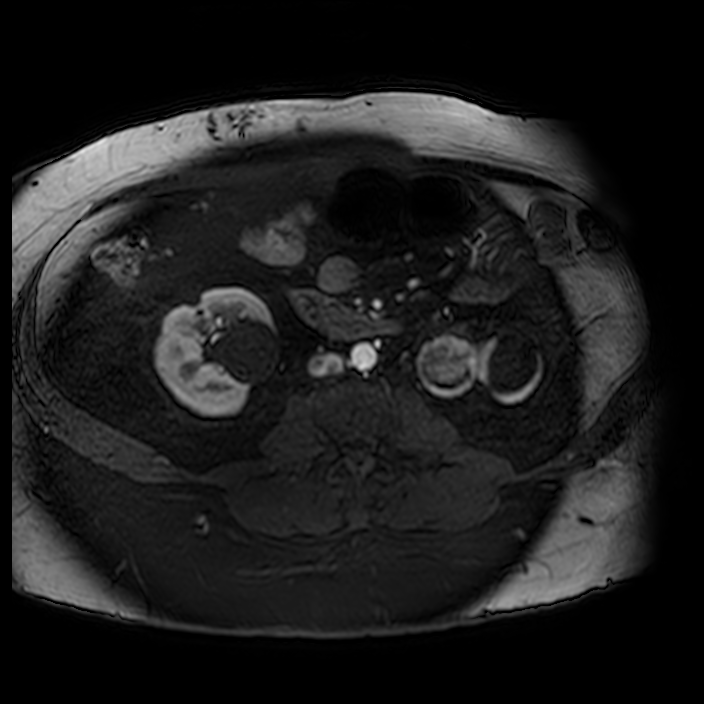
Picture 1: Axial slice of a post-contrast fat-suppressed T1-weighted MRI.
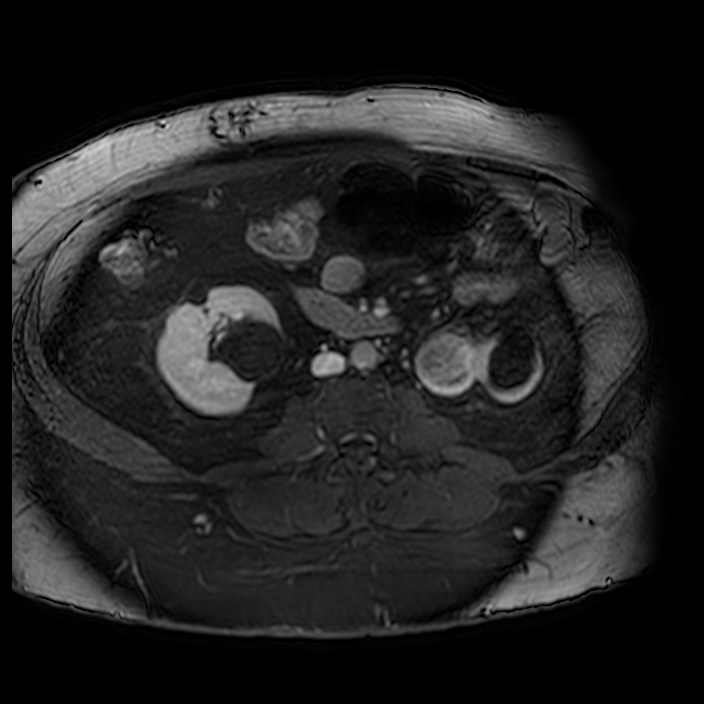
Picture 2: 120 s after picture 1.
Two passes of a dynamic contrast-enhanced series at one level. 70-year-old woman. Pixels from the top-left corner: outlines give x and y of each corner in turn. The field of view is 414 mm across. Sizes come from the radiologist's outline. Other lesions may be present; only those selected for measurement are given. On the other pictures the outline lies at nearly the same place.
FINDINGS: The picture shows a mass in the left kidney, 47 mm in long axis; <outline>454 321 464 321 469 327 475 348 475 376 472 384 459 393 434 394 425 388 417 375 416 354 432 333</outline>.
Compared with picture 1, the mass in the left kidney has a signal of 1.4× on picture 2.
IMPRESSION: The mass in the left kidney proved to be renal cell carcinoma of the clear cell type.